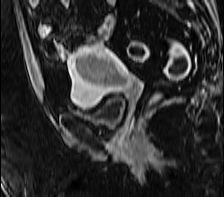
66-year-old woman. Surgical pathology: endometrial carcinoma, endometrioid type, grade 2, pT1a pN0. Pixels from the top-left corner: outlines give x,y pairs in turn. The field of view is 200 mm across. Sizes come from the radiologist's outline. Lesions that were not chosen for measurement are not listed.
The tumor-bearing uterus is seen (64 mm in long axis); outline (86,43,102,43,136,79,133,86,109,92,95,106,82,109,75,106,70,97,72,82,67,60,74,49).
Fat-suppressed T1-weighted MRI, sagittal reformat.